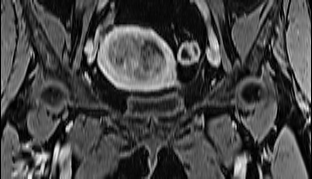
Post-contrast fat-suppressed T1-weighted MRI, coronal reformat.
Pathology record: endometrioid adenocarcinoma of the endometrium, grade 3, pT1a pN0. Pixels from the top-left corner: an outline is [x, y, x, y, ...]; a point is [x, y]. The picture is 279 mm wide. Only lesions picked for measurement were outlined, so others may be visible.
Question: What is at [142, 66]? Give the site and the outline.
Answer: Uterus with the tumor inside it, 73 mm in long axis; outline [117, 27, 148, 27, 170, 47, 176, 72, 169, 84, 155, 91, 122, 91, 114, 86, 99, 66, 97, 54, 100, 43].